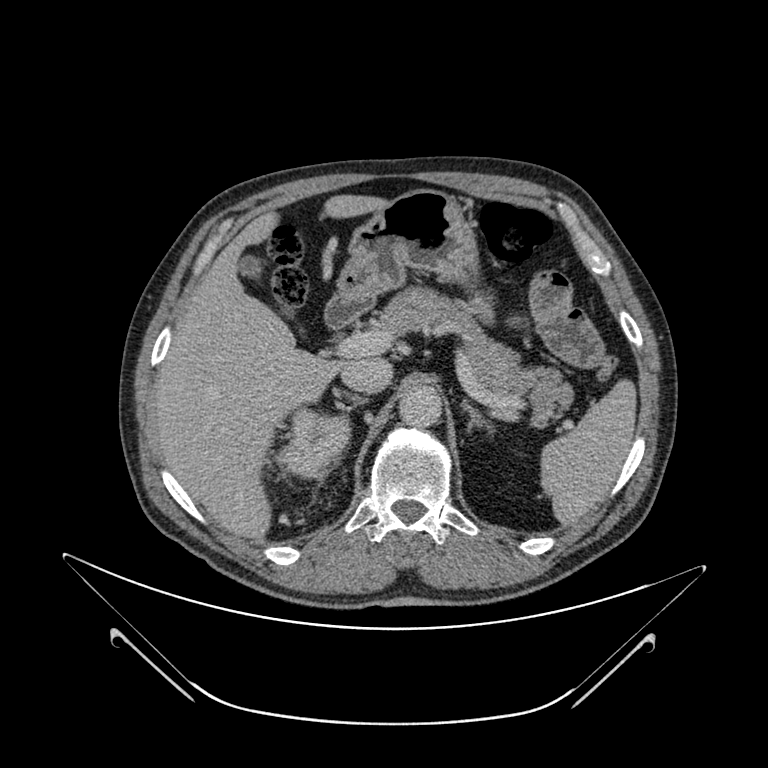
Picture 1: Contrast-enhanced CT (venous phase), axial slice, soft-tissue window (W 400, L 50).
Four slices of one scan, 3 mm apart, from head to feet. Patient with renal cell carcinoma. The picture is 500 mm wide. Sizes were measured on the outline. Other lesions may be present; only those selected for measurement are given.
The outer part of the outlined region in the right kidney is seen (53 mm in long axis).
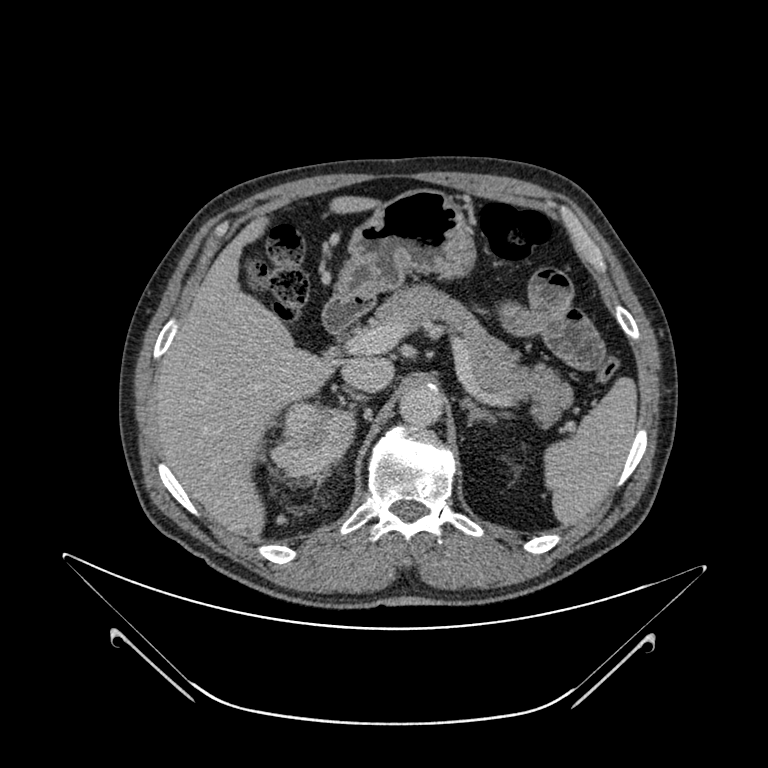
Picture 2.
The outer part of the outlined region in the right kidney is seen (62 × 49 mm).
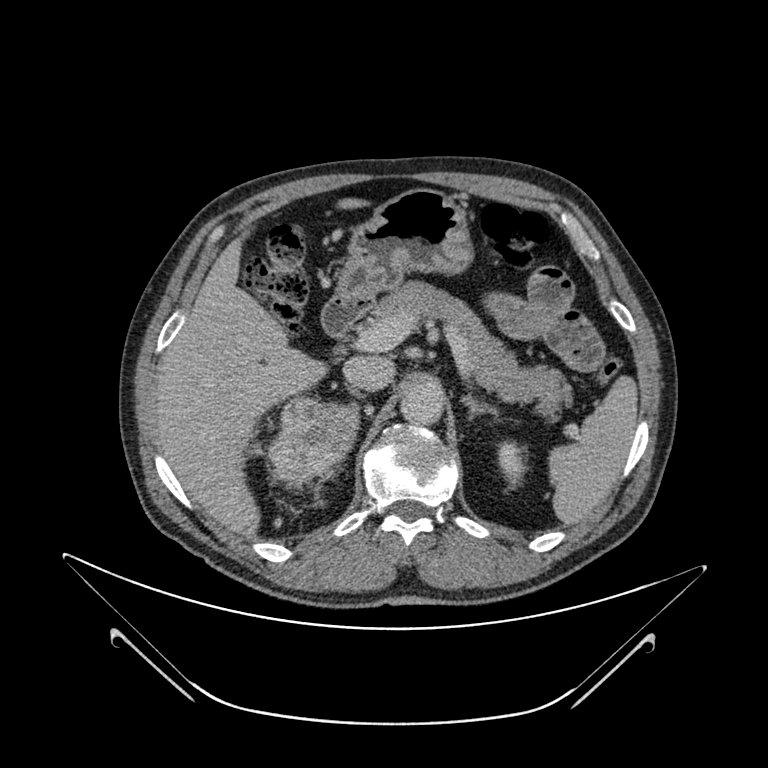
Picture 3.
The picture shows the outer part of the outlined region in the right kidney, 70 × 53 mm.
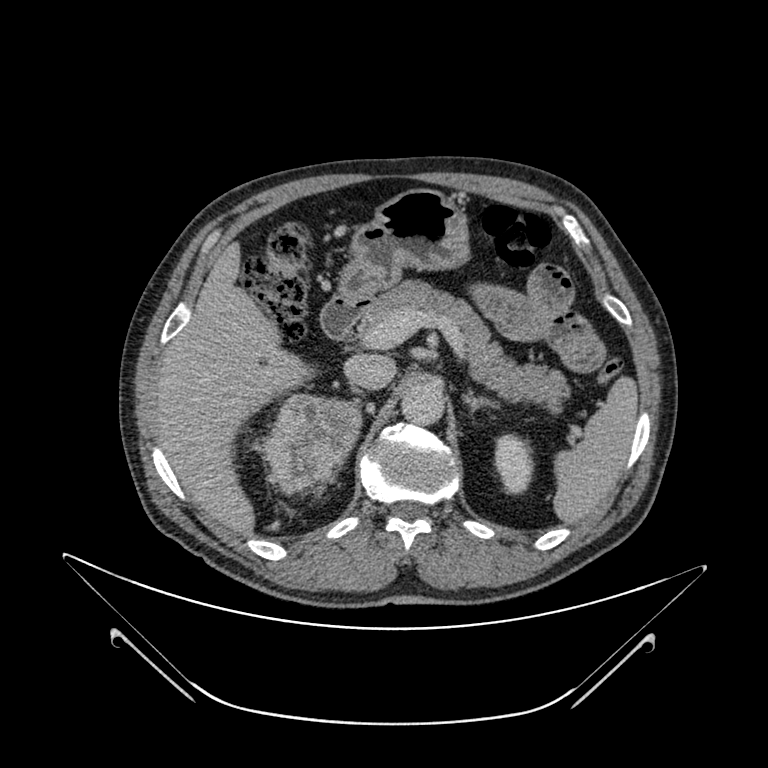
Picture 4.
The picture shows the outlined region in the right kidney, 74 mm in long axis.